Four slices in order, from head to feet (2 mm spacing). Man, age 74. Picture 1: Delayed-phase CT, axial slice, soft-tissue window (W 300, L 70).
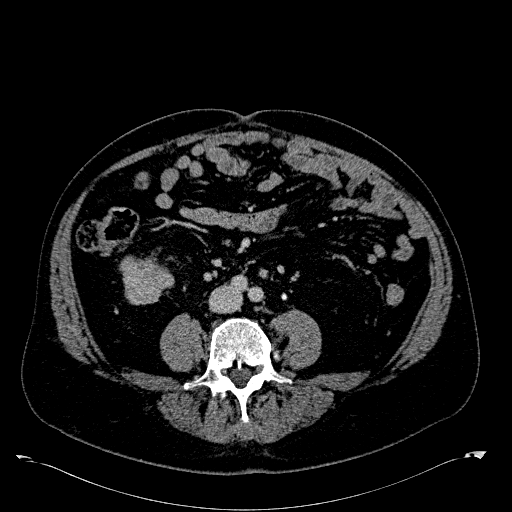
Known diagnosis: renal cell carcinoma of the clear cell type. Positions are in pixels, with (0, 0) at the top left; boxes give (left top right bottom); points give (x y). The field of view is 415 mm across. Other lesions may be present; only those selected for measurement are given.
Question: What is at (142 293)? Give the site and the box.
Answer: Mass in the right kidney, 47 × 38 mm; box (119 255 174 304).
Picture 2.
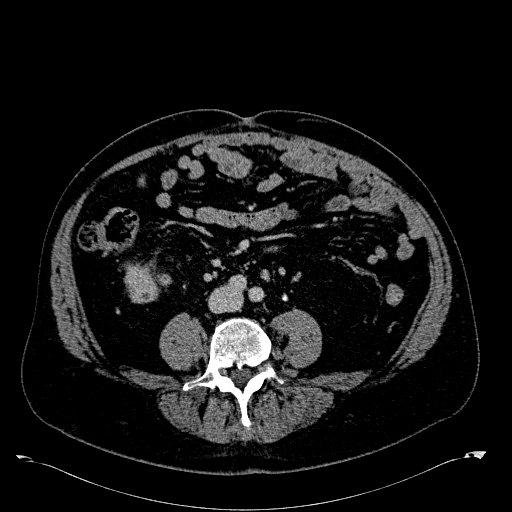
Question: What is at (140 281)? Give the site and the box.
Answer: Outer part of the mass in the right kidney, 40 × 31 mm; box (124 261 170 302).
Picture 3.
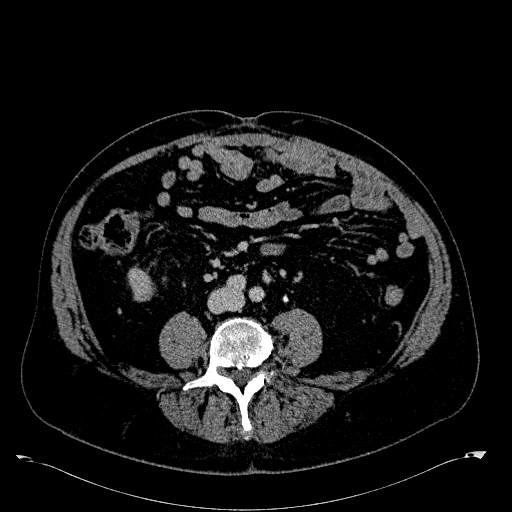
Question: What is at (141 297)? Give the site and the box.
Answer: Outer part of the mass in the right kidney, 30 mm in long axis; box (127 267 154 301).
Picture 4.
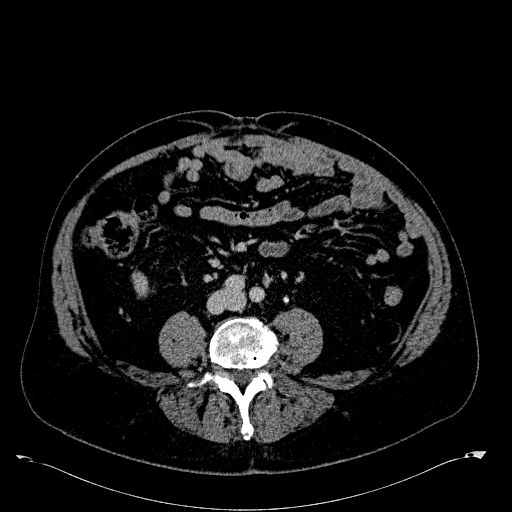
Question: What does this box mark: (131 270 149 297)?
Answer: Outer part of the mass in the right kidney, 24 mm in long axis.